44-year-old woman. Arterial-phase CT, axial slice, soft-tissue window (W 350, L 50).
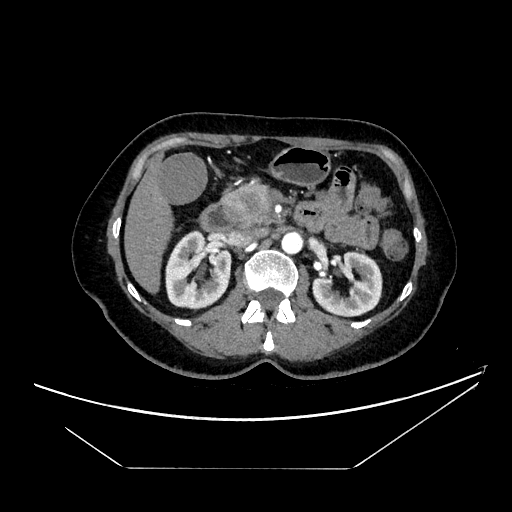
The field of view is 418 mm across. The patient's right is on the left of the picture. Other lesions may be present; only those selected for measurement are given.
- Tumor in the head of the pancreas: 4.0 × 3.5 cm, mean 85 HU
Tissue diagnosis of the tumor in the head of the pancreas: ductal adenocarcinoma of the pancreas.